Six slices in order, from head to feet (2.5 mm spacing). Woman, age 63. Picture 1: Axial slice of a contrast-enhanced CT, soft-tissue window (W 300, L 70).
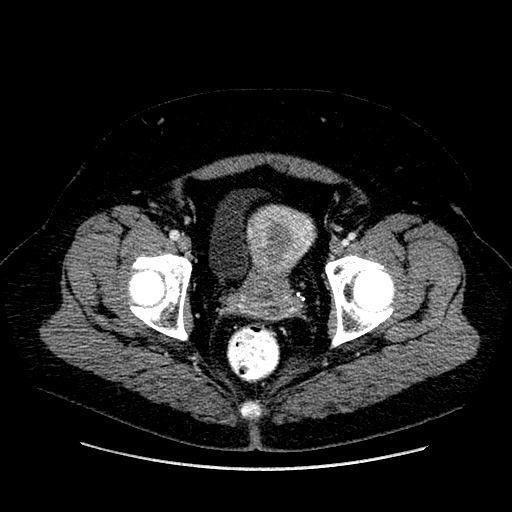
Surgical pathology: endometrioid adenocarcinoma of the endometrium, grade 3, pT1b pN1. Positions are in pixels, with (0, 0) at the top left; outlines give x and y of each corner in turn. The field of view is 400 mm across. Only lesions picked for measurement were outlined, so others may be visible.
The region outlined for the mass in the uterus is seen; <outline>277 219 288 223 296 234 293 247 278 270 279 281 291 301 292 311 283 318 255 317 238 310 236 303 266 258 263 229 269 221</outline>.
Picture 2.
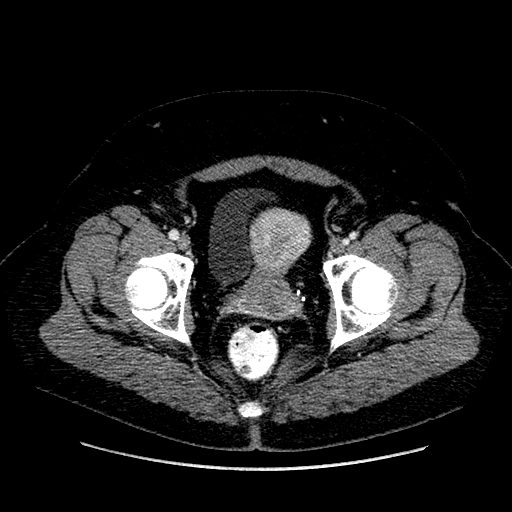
The picture shows the region outlined for the mass in the uterus (part 1 of 2), <outline>266 269 272 270 283 281 293 300 293 308 284 317 238 311 233 303 253 275</outline>. The region outlined for the mass in the uterus (part 2 of 2) is seen; <outline>276 222 292 223 298 231 297 238 291 247 271 263 268 257 268 235 270 229</outline>.
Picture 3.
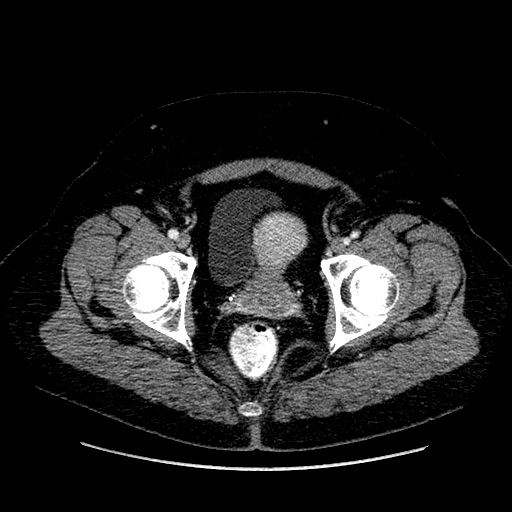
The picture shows the region outlined for the mass in the uterus, <outline>267 268 278 273 292 300 290 310 280 315 243 311 236 305 236 299 256 274</outline>.
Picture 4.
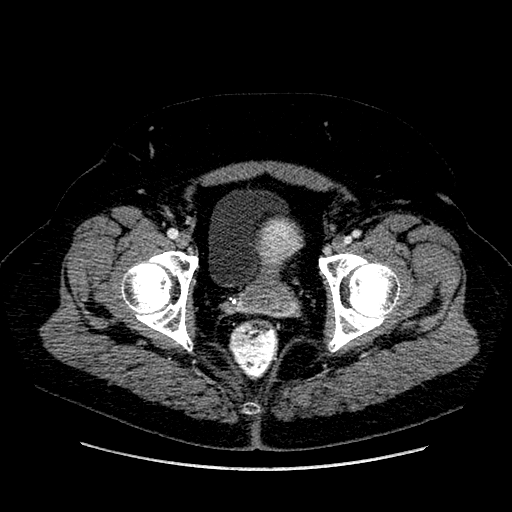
The picture shows the outer part of the region outlined for the mass in the uterus, <outline>270 276 289 293 295 309 289 315 279 316 268 312 241 311 238 301 253 281</outline>.
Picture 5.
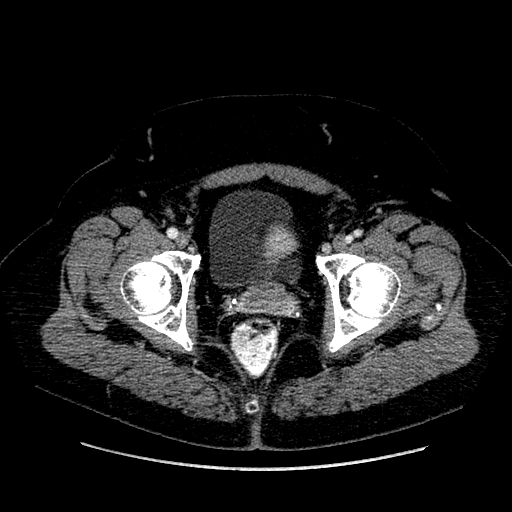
The picture shows the outer part of the region outlined for the mass in the uterus, <outline>271 282 280 285 294 303 294 309 287 314 240 311 238 305 243 296 254 286</outline>.
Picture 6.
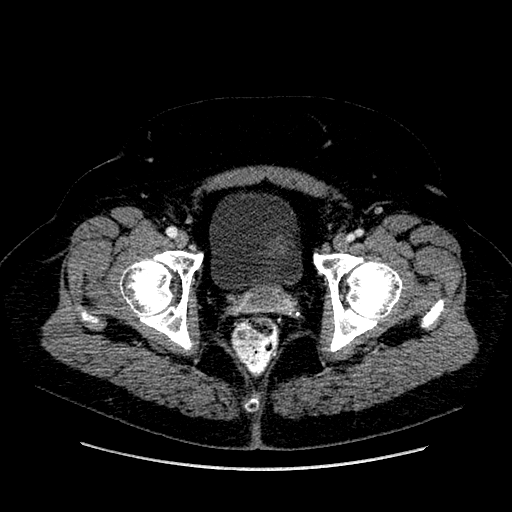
The outer part of the region outlined for the mass in the uterus is seen; <outline>260 288 281 290 287 294 291 304 290 309 285 311 265 309 245 310 240 308 240 305 249 294</outline>.